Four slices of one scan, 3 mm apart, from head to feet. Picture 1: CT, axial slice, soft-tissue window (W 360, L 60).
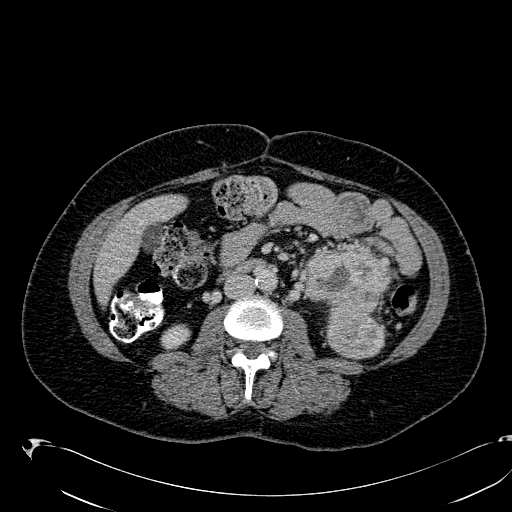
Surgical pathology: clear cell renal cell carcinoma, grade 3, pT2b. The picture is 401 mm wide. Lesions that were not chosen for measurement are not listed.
| Finding | Details |
|---|---|
| Mass in the left kidney (part 1 of 2) | 6.8 × 5.2 cm, about 90 HU |
| Mass in the left kidney (part 2 of 2) | 2.9 × 2.0 cm |
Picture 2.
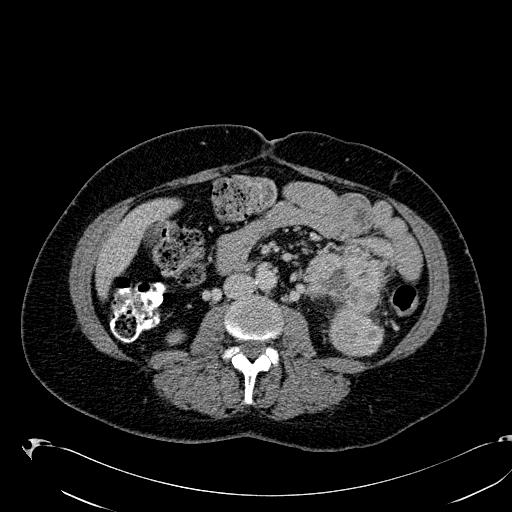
| Finding | Details |
|---|---|
| Edge of the mass in the left kidney (part 1 of 2) | 6.1 cm in long axis |
| Edge of the mass in the left kidney (part 2 of 2) | 2.7 × 1.7 cm |
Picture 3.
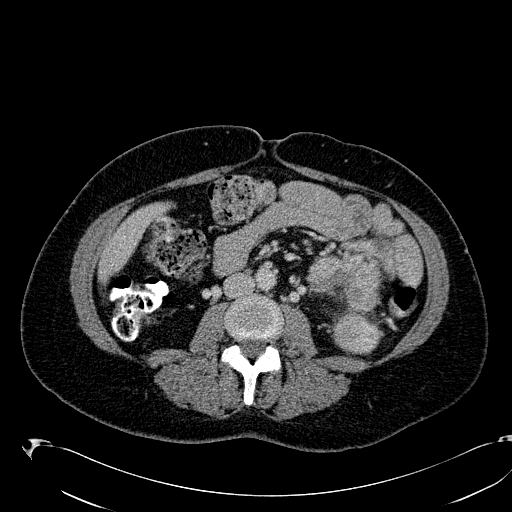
| Finding | Details |
|---|---|
| Outer part of the mass in the left kidney (part 1 of 2) | 5.9 × 3.8 cm |
| Outer part of the mass in the left kidney (part 2 of 2) | 1.8 cm in long axis |
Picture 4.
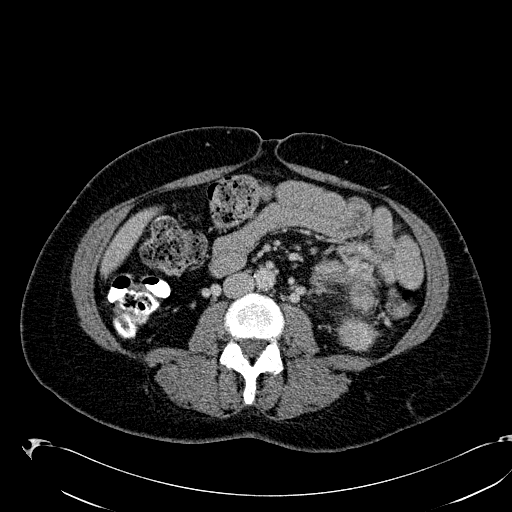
- Edge of the mass in the left kidney: 5.5 × 3.2 cm